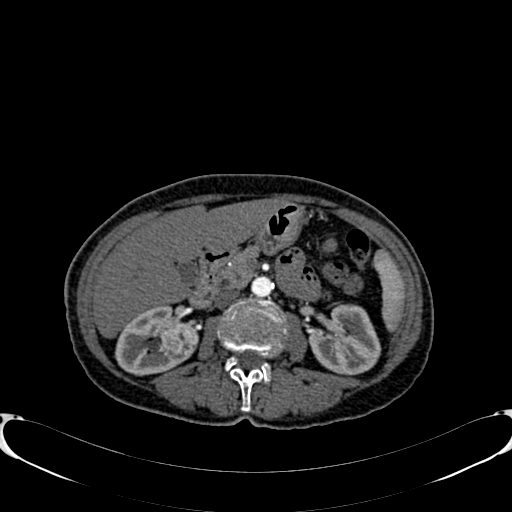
Picture 1: Arterial-phase CT, axial slice, soft-tissue window (W 450, L 110).
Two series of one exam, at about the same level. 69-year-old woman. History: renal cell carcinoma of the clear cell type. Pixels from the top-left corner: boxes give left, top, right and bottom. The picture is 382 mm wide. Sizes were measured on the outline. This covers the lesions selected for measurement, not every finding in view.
The picture shows a mass in the right kidney, 29 mm in long axis, averaging 130 HU; <box>160 322 197 355</box>.
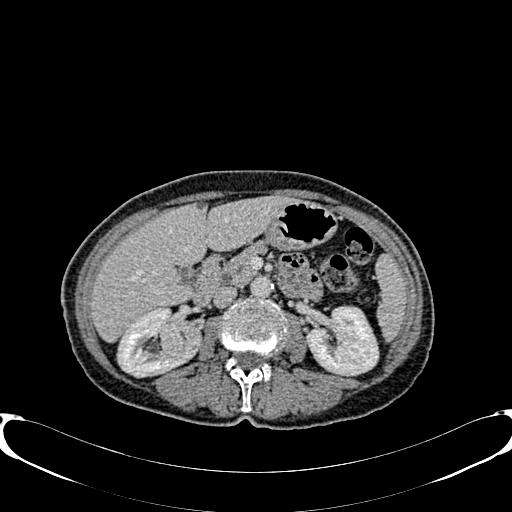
Picture 2: Axial slice of a contrast-enhanced CT (venous phase), soft-tissue window (W 350, L 50).
A mass in the right kidney is seen (33 × 29 mm, mean 100 HU); <box>159 321 201 357</box>.
Mean attenuation of the mass in the right kidney: 130 HU on picture 1 (arterial phase) and 100 HU on picture 2 (venous phase).